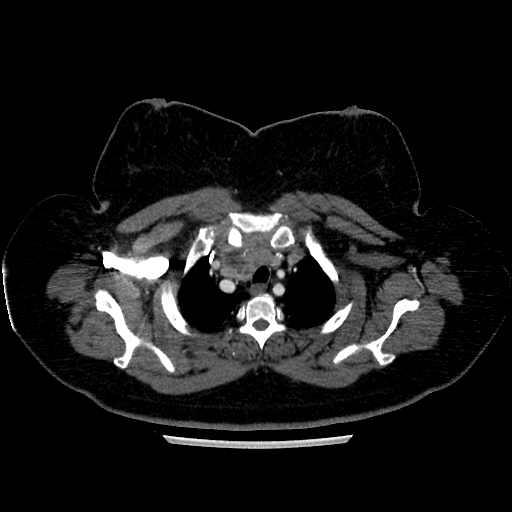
Picture 1: Axial slice of an arterial-phase CT, soft-tissue window (W 400, L 90), mean of 3 thin slices.
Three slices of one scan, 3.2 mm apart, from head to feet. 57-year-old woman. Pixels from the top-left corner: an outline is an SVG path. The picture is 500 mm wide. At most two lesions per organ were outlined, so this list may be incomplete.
- Mass in the thyroid: 5.5 × 3.9 cm, averaging 50 HU; outline M252 233L264 235L270 245L269 261L257 266L245 278H229L222 274L220 257L222 246L241 247L245 237Z
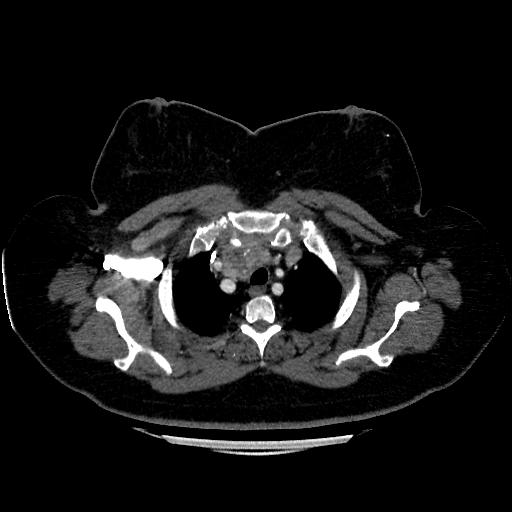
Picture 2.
- Mass in the thyroid: 5.1 cm in long axis, averaging 60 HU; outline M251 235L260 237L265 241L269 254L268 262L256 267L245 278L225 275L223 270L222 258L223 249L225 246L230 245L239 247L246 237Z
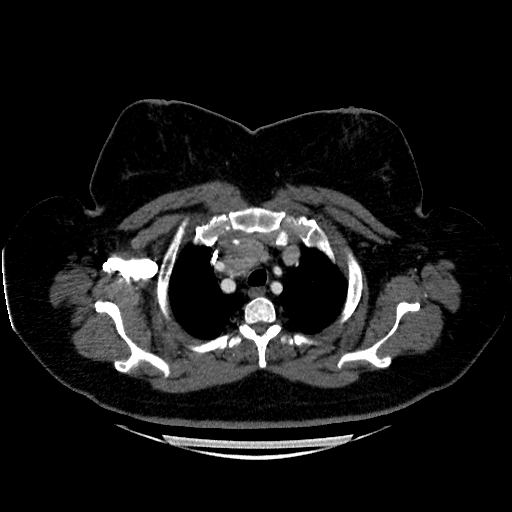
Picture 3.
- Mass in the thyroid: 4.4 × 3.0 cm, mean 70 HU; outline M253 237L258 239L267 252L266 259L262 261L255 262L245 273L240 275H232L227 272L225 265V253L226 248L229 246L238 245L244 238Z